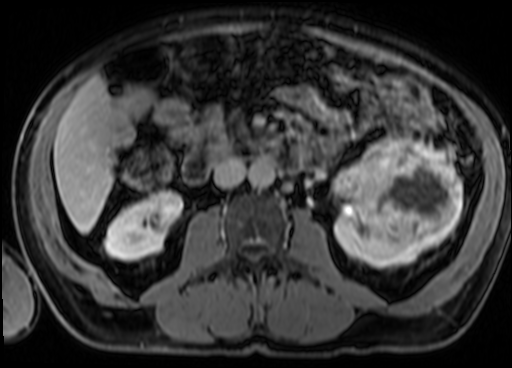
TECHNIQUE: Post-contrast fat-suppressed T1-weighted MRI, axial slice.
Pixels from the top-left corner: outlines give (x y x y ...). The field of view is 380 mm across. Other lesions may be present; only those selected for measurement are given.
FINDINGS: The picture shows a tumor in the left kidney, 9.0 cm in long axis; outline (393 135 418 142 435 151 455 170 462 188 462 211 456 227 449 235 437 242 412 245 383 242 375 239 365 228 360 219 358 202 359 161 363 151 376 138).
IMPRESSION: The tumor in the left kidney proved to be renal cell carcinoma of the clear cell type.